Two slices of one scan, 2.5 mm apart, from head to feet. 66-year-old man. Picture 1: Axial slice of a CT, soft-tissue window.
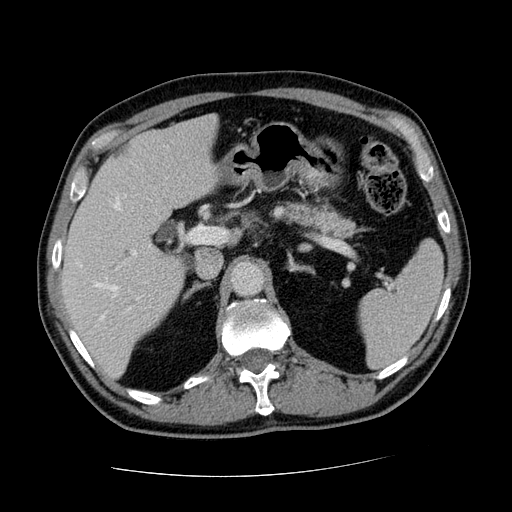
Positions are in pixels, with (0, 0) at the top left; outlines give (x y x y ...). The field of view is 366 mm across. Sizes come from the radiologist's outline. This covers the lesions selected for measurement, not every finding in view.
FINDINGS: A hepatic lesion is seen (16 × 9 mm); outline (123 144 130 145 126 157 111 158 113 153).
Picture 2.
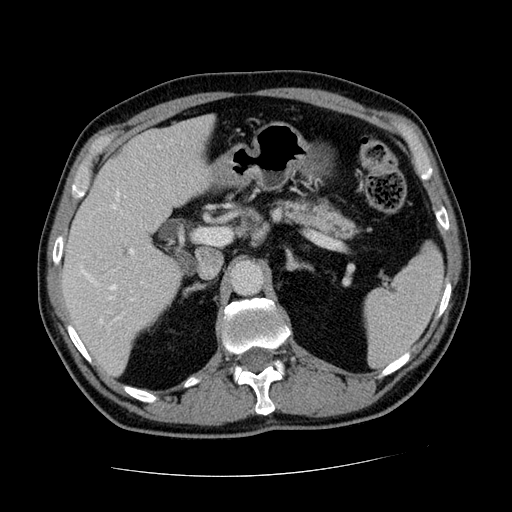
FINDINGS: Edge of the hepatic lesion: 13 × 4 mm; outline (119 147 123 147 121 154 118 158 112 160 110 159 110 156).